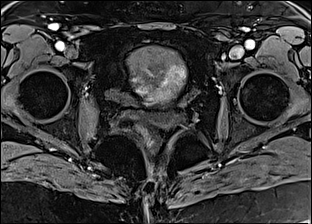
Picture 1: Axial slice of a post-contrast fat-suppressed T1-weighted MRI.
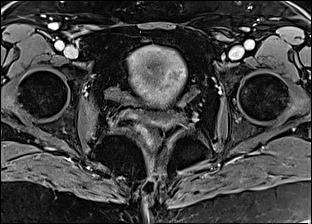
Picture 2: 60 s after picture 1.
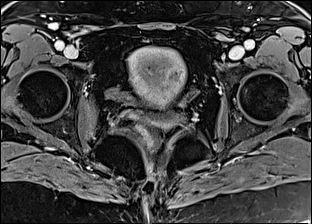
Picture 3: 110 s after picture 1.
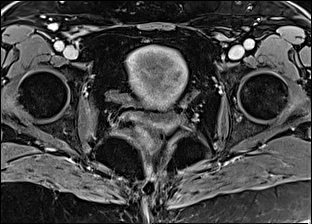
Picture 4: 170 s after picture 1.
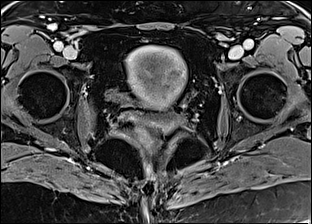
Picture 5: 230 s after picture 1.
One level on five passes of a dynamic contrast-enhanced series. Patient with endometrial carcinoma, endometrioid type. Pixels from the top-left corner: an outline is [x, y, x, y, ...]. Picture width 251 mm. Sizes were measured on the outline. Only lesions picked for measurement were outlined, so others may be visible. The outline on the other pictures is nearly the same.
Uterus (wall and tumor together): 54 × 48 mm; outline [144, 46, 163, 46, 175, 50, 182, 56, 187, 71, 186, 79, 170, 106, 153, 108, 136, 95, 130, 84, 125, 62, 132, 50].